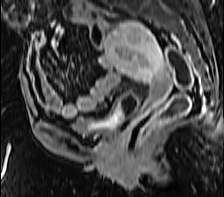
Sagittal reformat of a post-contrast fat-suppressed T1-weighted MRI.
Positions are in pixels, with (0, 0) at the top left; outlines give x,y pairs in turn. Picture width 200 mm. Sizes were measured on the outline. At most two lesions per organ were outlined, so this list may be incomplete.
The picture shows the uterus (wall and tumor together), 8.5 cm in long axis; outline (124,20,141,22,153,34,169,72,171,88,162,105,151,111,141,110,149,95,148,85,136,82,120,73,105,55,105,38,113,27).
The tumor in the uterus proved to be endometrioid endometrial carcinoma.